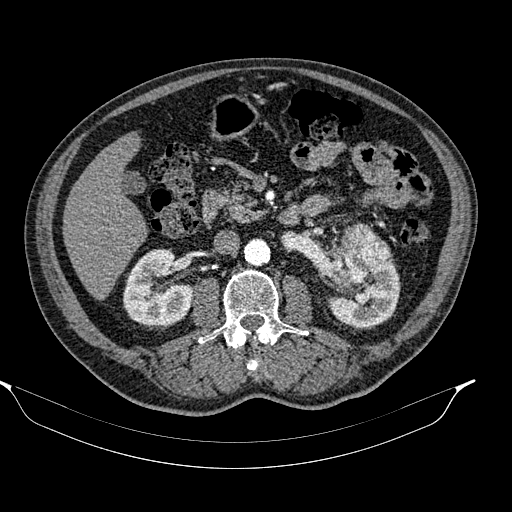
Picture 1: Arterial-phase CT, axial slice, soft-tissue window.
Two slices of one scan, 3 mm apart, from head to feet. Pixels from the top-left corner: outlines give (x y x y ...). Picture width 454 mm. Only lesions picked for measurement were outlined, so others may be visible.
- Edge of the mass in the left kidney: 50 × 39 mm; outline (364 222 386 242 390 250 390 258 386 267 378 270 363 270 337 256 336 248 341 242 342 233 348 225)
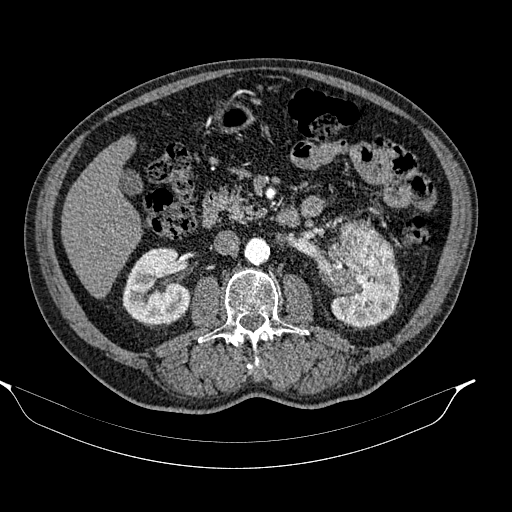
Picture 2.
- Mass in the left kidney: 60 mm in long axis; outline (353 219 364 222 387 240 394 252 394 262 390 269 381 274 364 275 331 259 329 248 343 222)
Tissue diagnosis of the mass in the left kidney: renal cell carcinoma of the clear cell type.